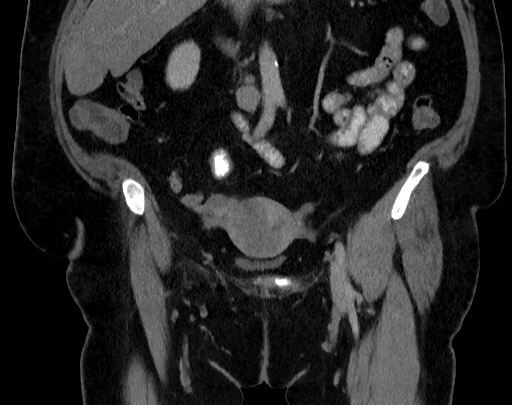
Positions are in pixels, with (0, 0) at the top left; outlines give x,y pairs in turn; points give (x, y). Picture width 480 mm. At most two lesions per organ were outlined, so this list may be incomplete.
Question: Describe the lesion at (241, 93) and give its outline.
Answer: Retroperitoneal lymph node, 2.5 cm in short axis, mean 65 HU; outline (241,85,254,85,255,87,258,88,259,92,262,95,257,101,257,105,254,111,244,111,237,105,238,102,235,93).
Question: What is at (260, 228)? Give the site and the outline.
Answer: Uterus (wall and tumor together), 8.2 cm in long axis, averaging 60 HU; outline (260,195,283,205,304,223,300,224,302,234,273,257,247,255,231,242,227,231,217,220,221,213,230,209,226,203,238,198).
Tissue diagnosis of the tumor in the uterus: endometrioid endometrial carcinoma.
CT, coronal reformat, soft-tissue window (W 400, L 90).